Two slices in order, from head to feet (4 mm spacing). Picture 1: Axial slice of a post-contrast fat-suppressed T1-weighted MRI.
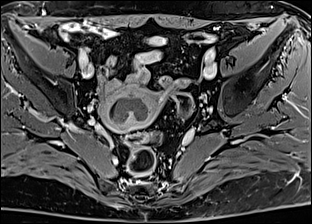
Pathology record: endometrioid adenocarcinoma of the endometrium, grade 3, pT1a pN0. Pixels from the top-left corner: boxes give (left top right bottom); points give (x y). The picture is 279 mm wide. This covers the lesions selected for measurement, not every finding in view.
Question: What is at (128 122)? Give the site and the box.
Answer: Uterus with the tumor inside it, 5.4 cm in long axis; box (100 85 157 132).
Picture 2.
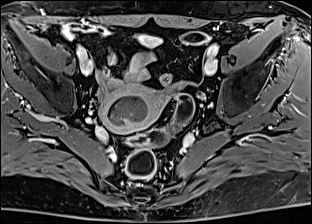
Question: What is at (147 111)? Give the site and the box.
Answer: Uterus with the tumor inside it, 5.8 × 4.2 cm; box (98 84 160 134).